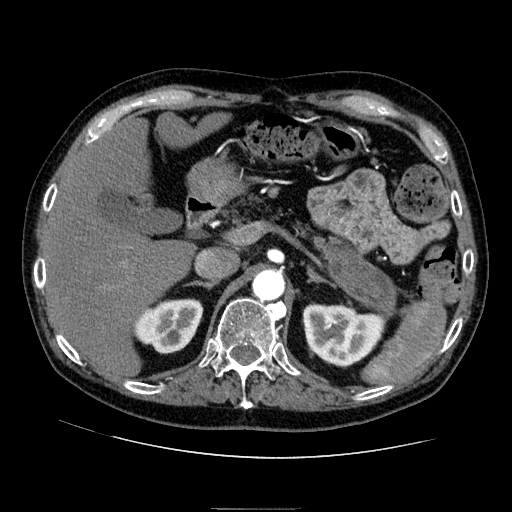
Picture 1: Axial slice of a contrast-enhanced CT (arterial phase), soft-tissue window (W 360, L 60).
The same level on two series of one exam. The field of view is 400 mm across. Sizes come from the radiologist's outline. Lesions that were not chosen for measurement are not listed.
Selected for measurement: Mass in the pancreas: 7.7 × 3.0 cm, averaging 35 HU.
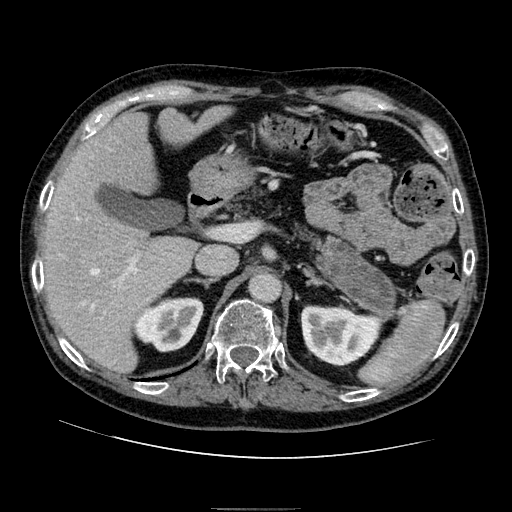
Picture 2: Axial slice of a venous-phase CT, soft-tissue window (W 360, L 60).
Mass in the pancreas: 7.8 × 3.2 cm, averaging 45 HU.
Mean attenuation of the mass in the pancreas: 35 HU on picture 1 (arterial phase) and 45 HU on picture 2 (venous phase).